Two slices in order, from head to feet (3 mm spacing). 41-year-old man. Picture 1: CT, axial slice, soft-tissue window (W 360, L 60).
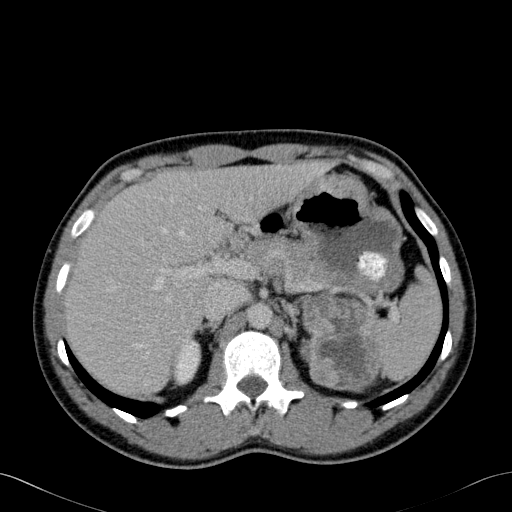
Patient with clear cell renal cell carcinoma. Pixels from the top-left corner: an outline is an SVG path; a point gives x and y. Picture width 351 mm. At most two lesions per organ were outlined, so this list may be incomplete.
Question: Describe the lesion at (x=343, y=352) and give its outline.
Answer: Mass in the left kidney, 74 × 59 mm, about 55 HU; outline M321 294H337L359 301L374 313L378 373L374 382L364 391L352 392L317 383L311 378L307 363L299 356L298 349L300 341L309 334L303 324L302 314L305 303L311 297Z.
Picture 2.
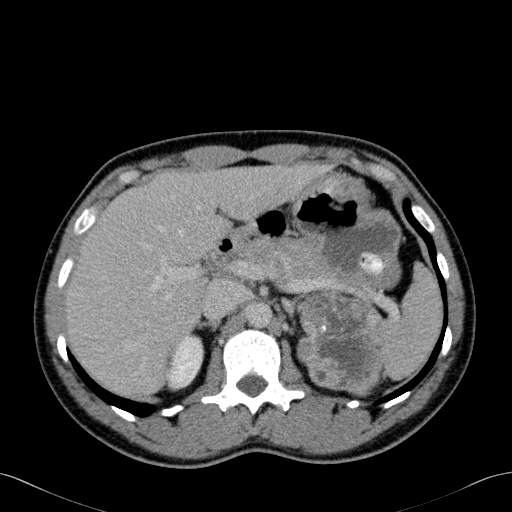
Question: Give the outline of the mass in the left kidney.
Answer: Outline M336 290L346 297H357L367 301L379 315L381 370L377 383L368 395L358 396L315 383L298 359L297 343L306 334L301 325V308L311 294Z, 80 × 63 mm, about 55 HU.